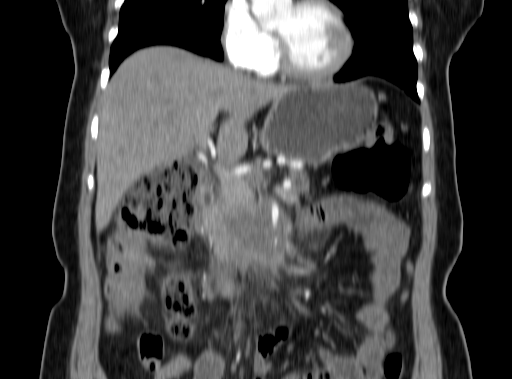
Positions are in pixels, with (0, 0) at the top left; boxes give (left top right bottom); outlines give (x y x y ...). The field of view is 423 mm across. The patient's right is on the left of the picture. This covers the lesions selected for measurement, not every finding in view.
FINDINGS:
1. Pancreatic head mass (part 1 of 2): 75 × 67 mm; outline (216 201 226 201 227 205 282 206 291 226 288 248 284 253 285 259 278 264 255 267 214 266 215 252 204 229 220 213 215 208).
2. The picture shows a pancreatic head mass (part 2 of 2), 17 × 1 mm; box (259 204 279 204).
3. The picture shows a mesenteric lymph node, 18 mm in short axis; outline (252 164 259 165 258 166 263 173 262 174 262 180 260 184 256 185 249 185 250 184 241 178 245 174 250 172 254 167).
IMPRESSION: The pancreatic head mass proved to be ductal adenocarcinoma of the pancreas.
Contrast-enhanced CT, coronal reformat, soft-tissue window.